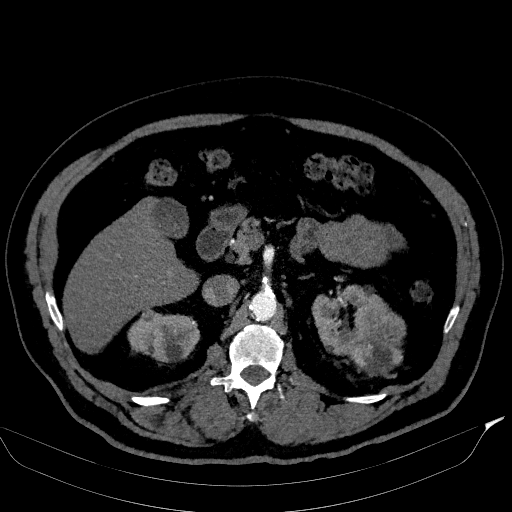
Arterial-phase CT, axial slice, soft-tissue window (W 300, L 70).
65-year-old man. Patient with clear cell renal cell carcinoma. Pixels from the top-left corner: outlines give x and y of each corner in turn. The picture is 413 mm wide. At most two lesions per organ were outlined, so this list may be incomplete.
- Left renal mass: 63 mm in long axis, averaging 40 HU; <outline>374 298 384 301 403 319 406 328 401 345 400 362 387 373 378 375 369 374 361 369 351 354 359 312 367 301</outline>